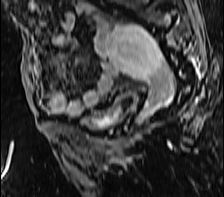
Post-contrast fat-suppressed T1-weighted MRI, sagittal reformat.
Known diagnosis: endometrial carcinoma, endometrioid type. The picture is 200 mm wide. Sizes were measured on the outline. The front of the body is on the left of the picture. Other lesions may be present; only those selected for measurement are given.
- Uterus (wall and tumor together): 8.6 cm in long axis